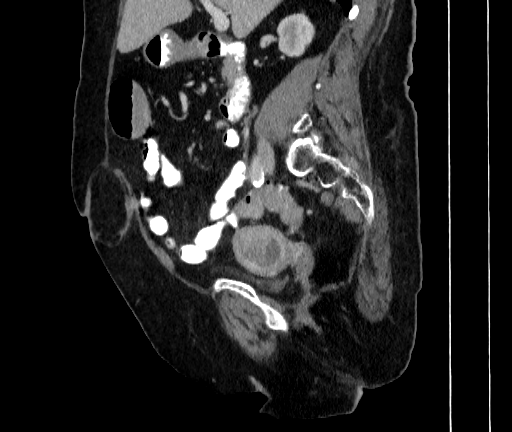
Sagittal reformat of a contrast-enhanced CT (venous phase), soft-tissue window (W 360, L 60).
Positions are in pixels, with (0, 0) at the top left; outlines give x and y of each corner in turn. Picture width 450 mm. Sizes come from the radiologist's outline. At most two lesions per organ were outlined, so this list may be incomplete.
[{"finding": "uterus (wall and tumor together)", "details": "77 × 46 mm, mean 70 HU", "outline": "<outline>248 225 272 225 291 243 303 246 309 251 308 255 314 261 307 279 298 281 294 272 296 266 287 265 280 274 258 276 242 267 233 255 233 234</outline>"}]
The tumor in the uterus proved to be endometrial carcinoma, endometrioid type.